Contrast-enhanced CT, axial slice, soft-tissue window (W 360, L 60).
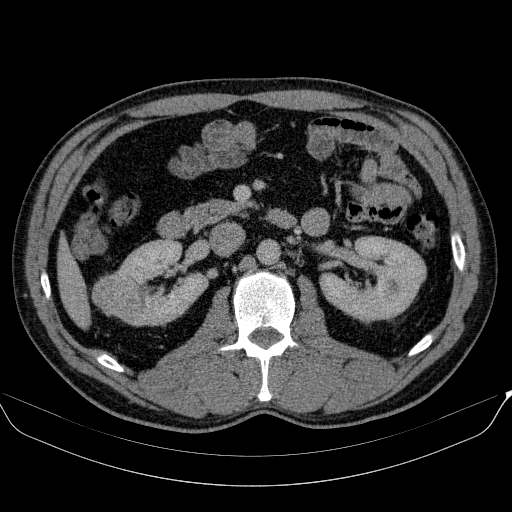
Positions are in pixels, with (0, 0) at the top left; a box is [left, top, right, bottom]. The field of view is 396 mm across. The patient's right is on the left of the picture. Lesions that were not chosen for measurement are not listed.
The picture shows a right renal mass, 48 × 36 mm; box [91, 272, 148, 323].
Tissue diagnosis of the right renal mass: clear cell RCC.